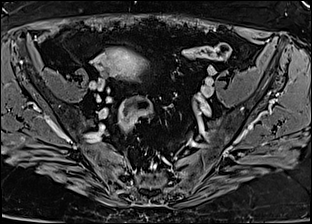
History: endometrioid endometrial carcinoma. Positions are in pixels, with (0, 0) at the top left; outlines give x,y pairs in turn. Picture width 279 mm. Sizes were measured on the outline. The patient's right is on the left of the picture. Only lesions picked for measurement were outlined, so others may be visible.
FINDINGS: The outer part of the uterus is seen (3.9 × 2.6 cm); outline (117,46,126,48,144,59,145,64,143,71,137,80,131,81,118,75,107,56,108,47).
Post-contrast fat-suppressed T1-weighted MRI, axial slice.